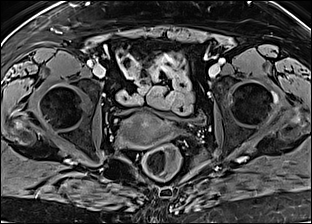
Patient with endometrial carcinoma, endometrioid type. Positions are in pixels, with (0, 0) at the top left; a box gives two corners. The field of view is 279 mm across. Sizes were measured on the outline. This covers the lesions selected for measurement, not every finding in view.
The picture shows the edge of the uterus, 1.2 × 0.9 cm; box x1=138 y1=113 x2=150 y2=123.
Post-contrast fat-suppressed T1-weighted MRI, axial slice.